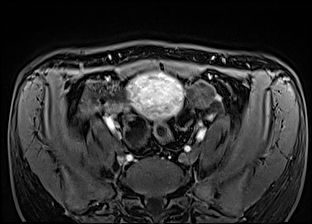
Picture 1: Oblique axial slice of a post-contrast fat-suppressed T1-weighted MRI.
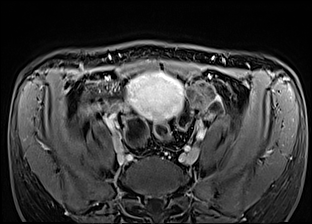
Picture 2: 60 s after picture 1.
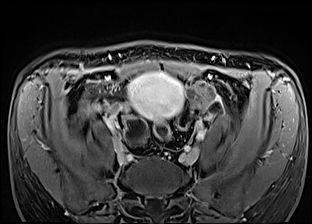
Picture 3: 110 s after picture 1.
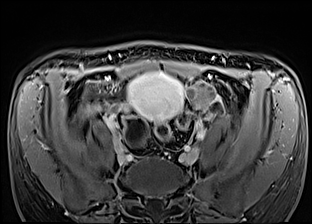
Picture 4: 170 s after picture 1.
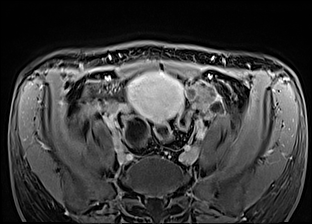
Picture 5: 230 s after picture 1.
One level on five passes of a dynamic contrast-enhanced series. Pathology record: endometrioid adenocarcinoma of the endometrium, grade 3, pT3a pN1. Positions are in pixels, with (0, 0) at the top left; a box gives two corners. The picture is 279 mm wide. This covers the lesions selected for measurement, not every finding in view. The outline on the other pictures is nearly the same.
The picture shows the tumor-bearing uterus, 60 × 46 mm; box x1=120 y1=71 x2=184 y2=121.